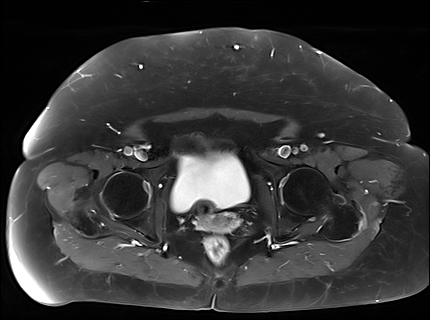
Axial slice of a post-contrast fat-suppressed T1-weighted MRI.
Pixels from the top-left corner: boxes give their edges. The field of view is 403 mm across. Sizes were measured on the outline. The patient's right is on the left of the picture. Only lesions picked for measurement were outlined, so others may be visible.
[{"finding": "edge of the uterus", "details": "20 mm in long axis", "box": "(left=210, top=215, right=229, bottom=229)"}]